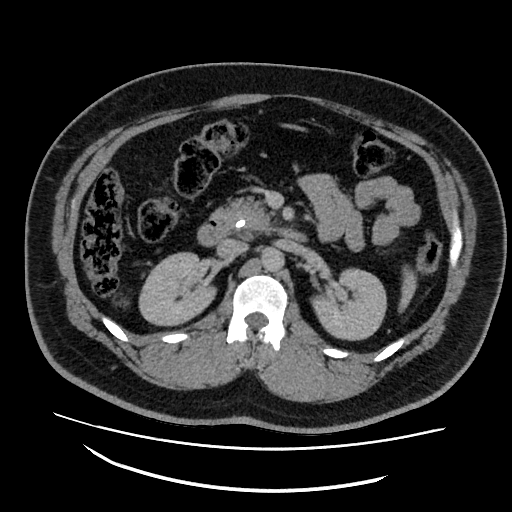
CT, axial slice, soft-tissue window.
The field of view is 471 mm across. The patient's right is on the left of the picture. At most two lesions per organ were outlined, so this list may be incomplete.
A tumor in the head of the pancreas is seen (2.2 × 1.6 cm).
Pathology of the tumor in the head of the pancreas: pancreatic ductal adenocarcinoma.